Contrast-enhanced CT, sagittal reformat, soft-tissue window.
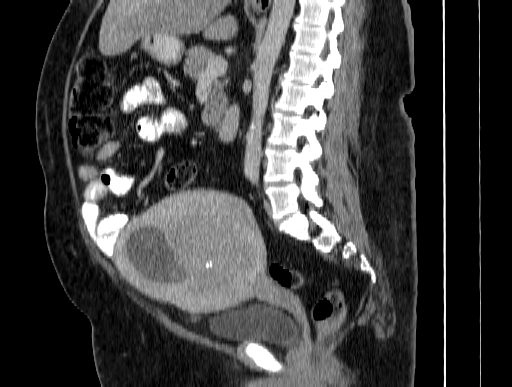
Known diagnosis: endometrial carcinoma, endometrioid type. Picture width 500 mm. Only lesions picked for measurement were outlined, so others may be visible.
- Uterus (wall and tumor together): 193 × 124 mm